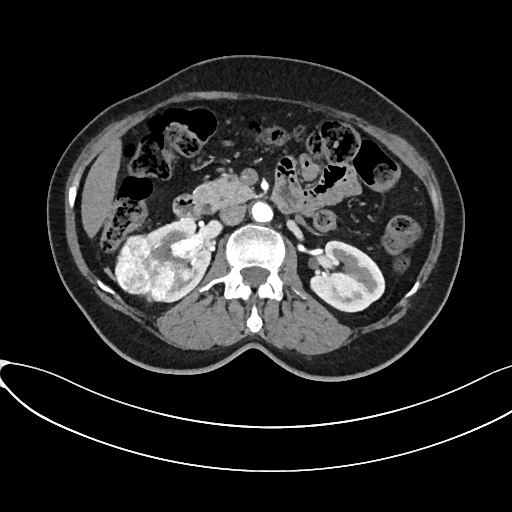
Picture 1: Contrast-enhanced CT (arterial phase), axial slice, soft-tissue window (W 400, L 40).
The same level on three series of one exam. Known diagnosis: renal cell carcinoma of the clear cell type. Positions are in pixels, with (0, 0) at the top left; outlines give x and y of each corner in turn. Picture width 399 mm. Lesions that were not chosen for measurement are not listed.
- Mass in the right kidney: 5.9 × 4.5 cm, about 165 HU; <outline>142 236 148 239 151 255 156 260 184 263 190 269 191 277 187 280 175 281 161 294 134 293 119 283 117 264 125 241</outline>
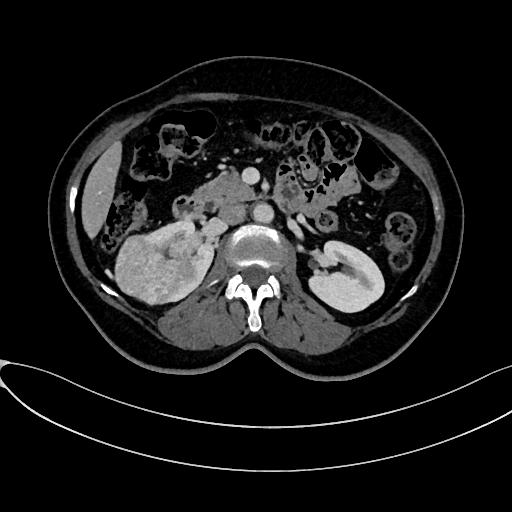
Picture 2: Axial slice of a contrast-enhanced CT (venous phase), soft-tissue window (W 450, L 110).
- Mass in the right kidney: 6.2 × 4.8 cm, mean 160 HU; <outline>137 235 149 239 167 259 169 249 182 252 193 270 190 285 179 295 156 304 125 293 116 280 115 266 119 251 128 237</outline>
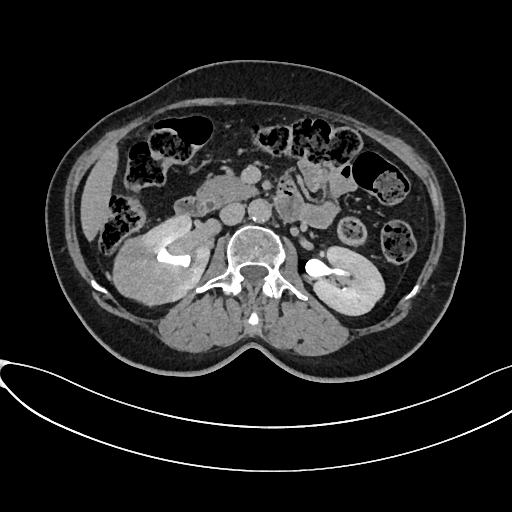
Picture 3: Contrast-enhanced CT (delayed phase), axial slice, soft-tissue window (W 400, L 50).
- Mass in the right kidney: 6.1 × 5.0 cm, mean 90 HU; <outline>142 237 152 238 157 246 156 260 184 267 190 274 190 282 175 299 165 302 146 302 123 293 115 282 114 267 126 242</outline>
The mass in the right kidney measures 165 HU on picture 1 (arterial phase), 160 HU on picture 2 (venous phase) and 90 HU on picture 3 (delayed phase).